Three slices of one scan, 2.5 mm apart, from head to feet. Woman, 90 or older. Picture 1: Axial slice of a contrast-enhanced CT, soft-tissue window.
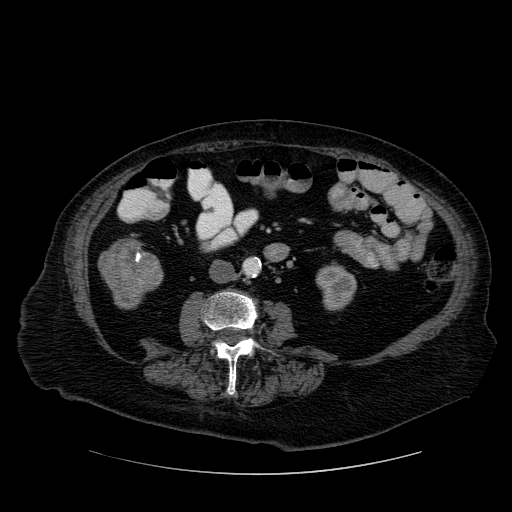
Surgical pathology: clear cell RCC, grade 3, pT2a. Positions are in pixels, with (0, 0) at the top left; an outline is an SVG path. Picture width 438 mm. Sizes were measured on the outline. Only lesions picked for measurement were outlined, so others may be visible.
FINDINGS: The picture shows a right renal mass, 58 × 48 mm; outline M125 238L135 240L142 250L157 257L163 273L158 286L133 297L123 296L111 290L98 266L100 254L118 240Z.
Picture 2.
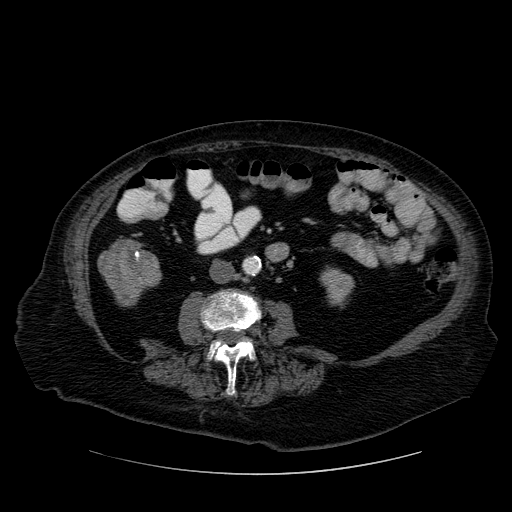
FINDINGS: A right renal mass is seen (57 × 48 mm); outline M121 240L139 243L142 249L157 257L160 266L159 282L131 296H124L110 289L97 263L101 252Z.
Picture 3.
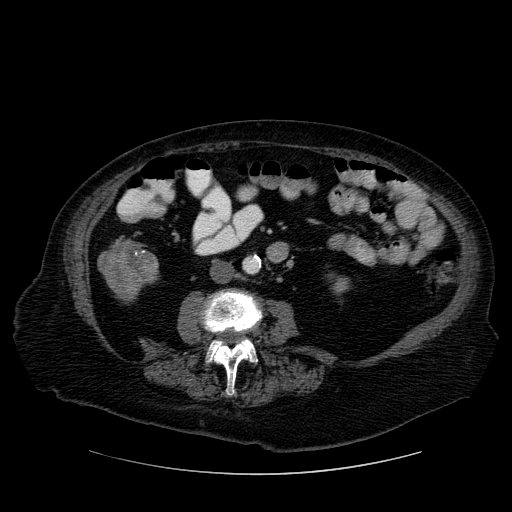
FINDINGS: A right renal mass is seen (55 × 47 mm); outline M120 241L138 243L142 248L152 252L158 262L156 280L142 285L129 295L110 289L97 266L98 255Z.